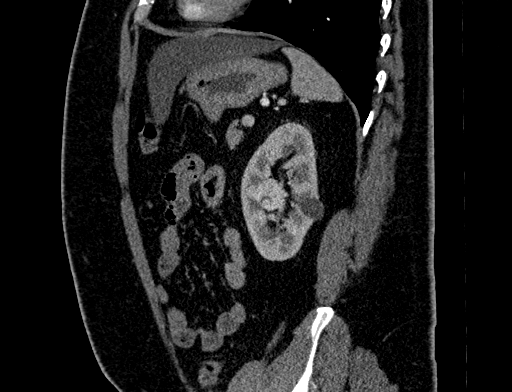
Sagittal reformat of a contrast-enhanced CT, soft-tissue window (W 400, L 90).
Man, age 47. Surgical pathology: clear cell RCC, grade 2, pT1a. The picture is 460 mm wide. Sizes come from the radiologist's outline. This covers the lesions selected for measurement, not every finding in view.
Selected for measurement:
- Mass in the left kidney: 3.0 × 2.9 cm, mean 130 HU